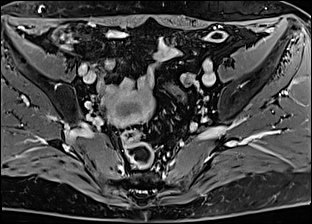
Picture 1: Axial slice of a post-contrast fat-suppressed T1-weighted MRI.
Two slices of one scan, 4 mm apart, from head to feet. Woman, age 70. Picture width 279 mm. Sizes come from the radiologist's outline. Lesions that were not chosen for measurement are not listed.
FINDINGS: The picture shows the uterus, 38 × 30 mm.
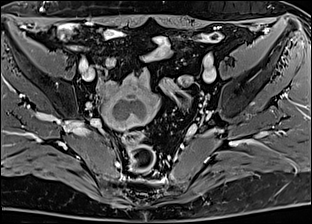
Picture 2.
FINDINGS: Tumor-bearing uterus: 48 × 36 mm.
IMPRESSION: The tumor in the uterus proved to be endometrioid endometrial carcinoma.